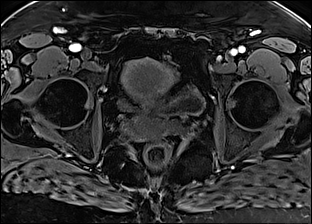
Picture 1: Axial slice of a post-contrast fat-suppressed T1-weighted MRI.
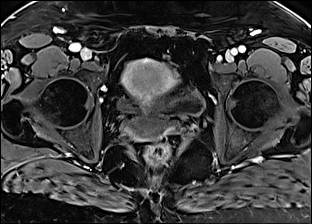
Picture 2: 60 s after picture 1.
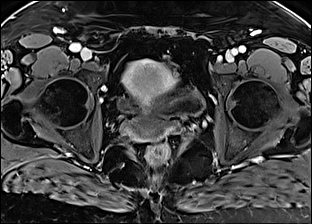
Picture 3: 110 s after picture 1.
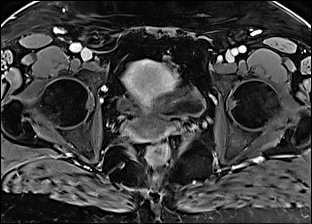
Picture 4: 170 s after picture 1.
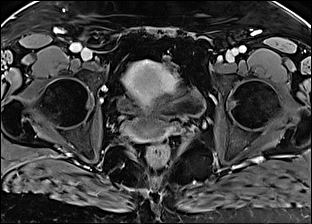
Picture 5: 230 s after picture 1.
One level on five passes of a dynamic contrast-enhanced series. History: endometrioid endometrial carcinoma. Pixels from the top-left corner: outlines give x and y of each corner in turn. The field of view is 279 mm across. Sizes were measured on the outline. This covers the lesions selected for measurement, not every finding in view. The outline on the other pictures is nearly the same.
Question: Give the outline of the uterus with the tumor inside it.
Answer: <outline>143 59 166 66 176 80 172 91 154 100 153 115 162 120 166 128 163 135 150 139 137 137 129 129 141 109 121 80 130 63</outline>, 72 mm in long axis.
Signal of the uterus with the tumor inside it, relative to picture 1: 1.7× on picture 2, 1.8× on picture 3, 1.9× on picture 4 and 1.9× on picture 5.